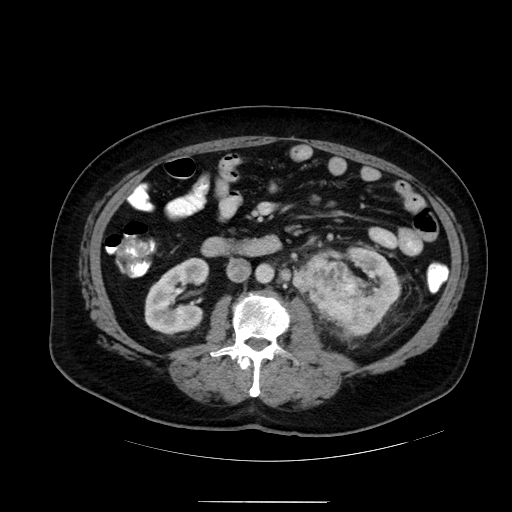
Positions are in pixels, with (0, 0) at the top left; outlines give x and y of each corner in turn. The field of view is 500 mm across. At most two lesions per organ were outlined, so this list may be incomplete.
FINDINGS:
1. Para-aortic lymph node: 1.4 × 1.2 cm, about 80 HU; <outline>287 268 290 272 290 277 288 280 282 281 279 279 279 272 282 269</outline>.
2. Outer part of the venous tumor thrombus: 4.7 × 2.0 cm; <outline>327 252 329 255 328 258 321 264 313 277 308 289 303 291 299 291 292 282 292 277 296 270 318 253</outline>.
3. Left renal mass: 8.1 × 5.8 cm, mean 100 HU; <outline>335 260 342 262 353 274 388 295 390 306 367 333 358 335 345 331 323 315 311 299 311 285 324 263</outline>.
IMPRESSION: Pathology of the left renal mass: renal cell carcinoma of the clear cell type.
Axial slice of a contrast-enhanced CT, soft-tissue window (W 350, L 50).